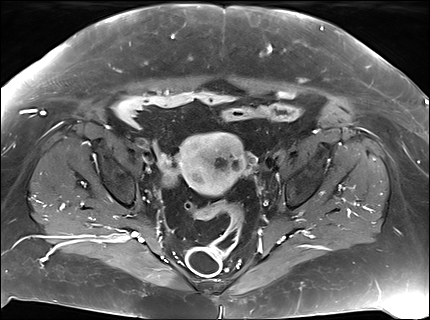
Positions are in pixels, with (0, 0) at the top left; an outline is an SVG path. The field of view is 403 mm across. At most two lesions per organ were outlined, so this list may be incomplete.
The picture shows the tumor-bearing uterus, 68 × 62 mm; outline M218 131L233 134L243 143L249 161L247 171L220 194L208 195L197 192L186 182L179 165L182 144L196 135Z.
Pathology of the tumor in the uterus: endometrial carcinoma, endometrioid type.
Post-contrast fat-suppressed T1-weighted MRI, axial slice.